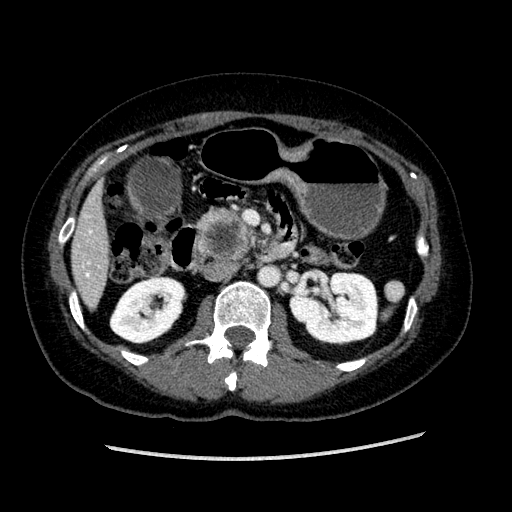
Axial slice of a venous-phase CT, soft-tissue window (W 400, L 90).
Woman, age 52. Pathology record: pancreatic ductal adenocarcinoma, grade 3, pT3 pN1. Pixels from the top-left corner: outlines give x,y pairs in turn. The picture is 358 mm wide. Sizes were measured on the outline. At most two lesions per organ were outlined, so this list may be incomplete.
The picture shows a pancreatic head mass, 2.8 × 2.6 cm; outline (230,220,235,221,238,224,240,228,242,247,241,250,229,256,225,256,211,251,205,244,205,240,208,229,213,223,218,221).